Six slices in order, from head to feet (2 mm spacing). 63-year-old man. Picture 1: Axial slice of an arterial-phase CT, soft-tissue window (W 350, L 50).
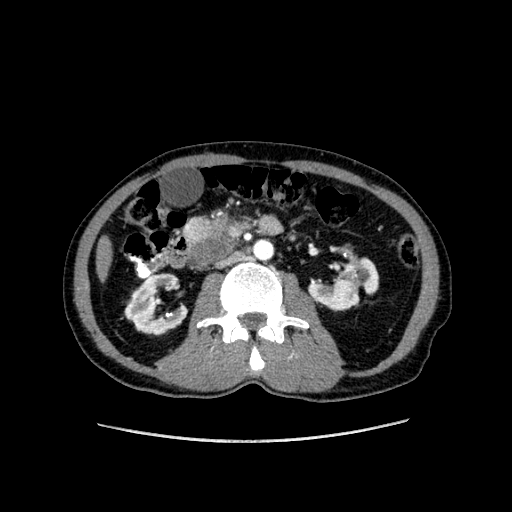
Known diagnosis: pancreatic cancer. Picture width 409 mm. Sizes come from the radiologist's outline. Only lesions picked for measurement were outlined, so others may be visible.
FINDINGS: The picture shows a pancreatic mass, 4.1 × 2.0 cm, averaging 45 HU.
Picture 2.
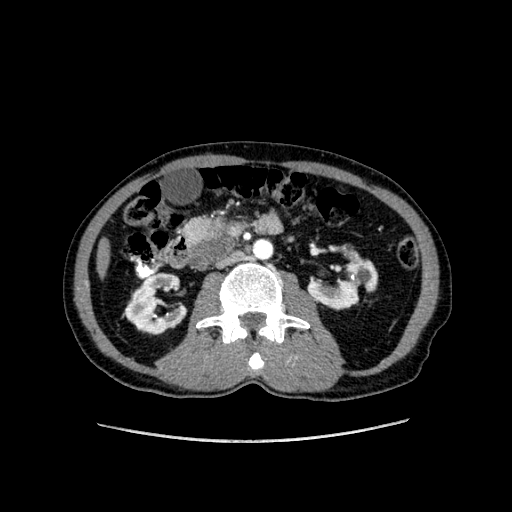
FINDINGS: A pancreatic mass is seen (4.0 cm in long axis, about 45 HU).
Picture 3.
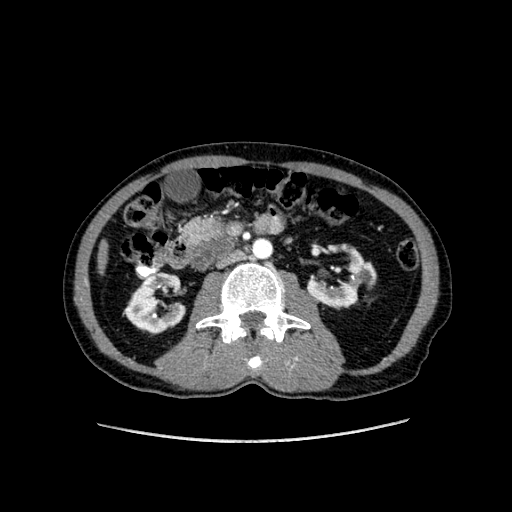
FINDINGS: A pancreatic mass is seen (3.9 × 1.9 cm, averaging 40 HU).
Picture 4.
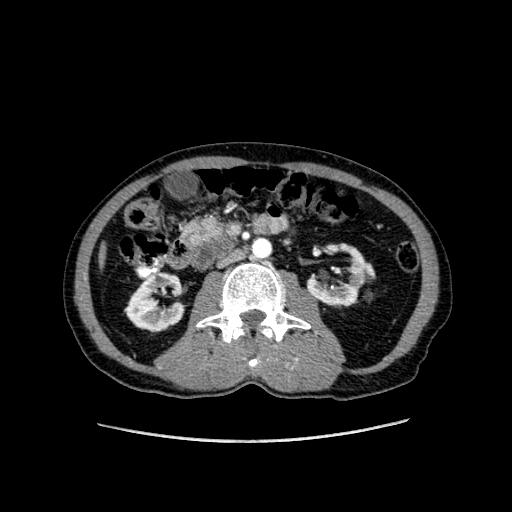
FINDINGS: Edge of the pancreatic mass: 1.9 × 1.6 cm.
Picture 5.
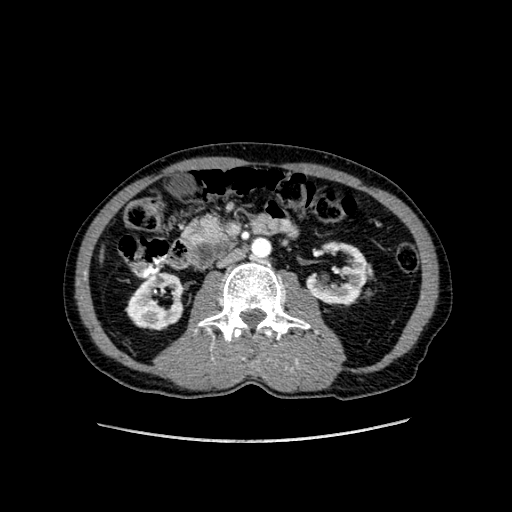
FINDINGS: The edge of the pancreatic mass is seen (1.7 cm in long axis).
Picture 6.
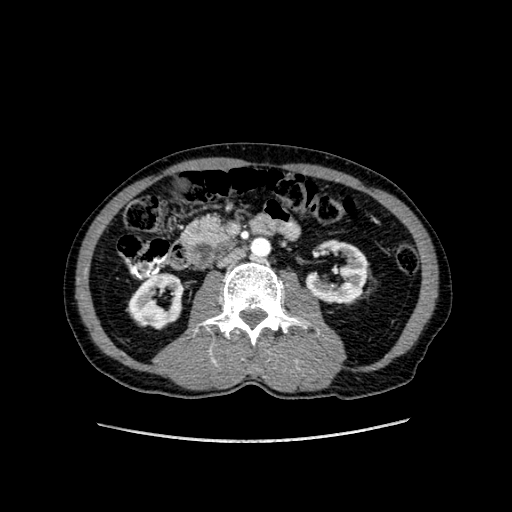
FINDINGS: Edge of the pancreatic mass: 1.8 × 1.3 cm.